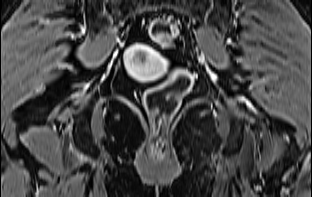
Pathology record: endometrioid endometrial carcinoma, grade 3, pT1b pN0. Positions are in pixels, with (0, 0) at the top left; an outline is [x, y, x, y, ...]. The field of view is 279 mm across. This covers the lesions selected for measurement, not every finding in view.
FINDINGS: The uterus with the tumor inside it is seen (42 × 32 mm); outline [134, 43, 142, 43, 151, 47, 166, 59, 166, 71, 160, 77, 155, 78, 150, 82, 137, 80, 131, 77, 130, 74, 127, 72, 123, 58, 124, 52, 127, 47].
Post-contrast fat-suppressed T1-weighted MRI, coronal reformat.